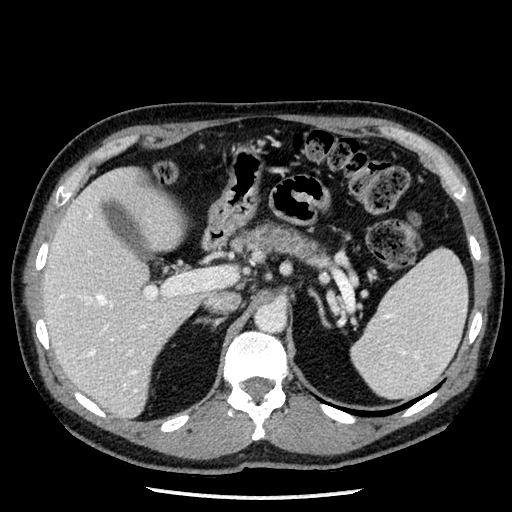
Contrast-enhanced CT (venous phase), axial slice, soft-tissue window (W 350, L 50).
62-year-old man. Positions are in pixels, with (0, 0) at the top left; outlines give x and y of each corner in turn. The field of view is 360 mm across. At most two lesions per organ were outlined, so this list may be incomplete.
The outlined region along the pancreatic duct is seen; <outline>270 224 314 240 317 248 312 254 299 257 247 247 241 243 240 238 254 227</outline>.